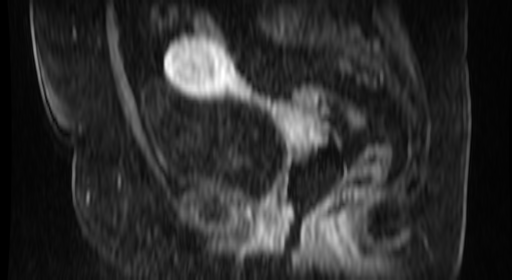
Sagittal reformat of a post-contrast fat-suppressed T1-weighted MRI.
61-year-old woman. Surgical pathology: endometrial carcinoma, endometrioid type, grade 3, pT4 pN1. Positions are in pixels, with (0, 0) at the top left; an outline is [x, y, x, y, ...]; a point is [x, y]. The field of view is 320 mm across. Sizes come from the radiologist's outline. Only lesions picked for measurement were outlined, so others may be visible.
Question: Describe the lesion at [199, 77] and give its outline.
Answer: Uterine tumor, 3.6 × 3.1 cm; outline [182, 41, 203, 41, 210, 45, 210, 50, 216, 56, 219, 72, 217, 83, 211, 85, 210, 91, 190, 91, 173, 79, 168, 64, 169, 53, 174, 45].